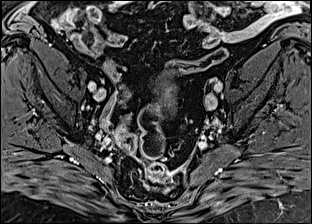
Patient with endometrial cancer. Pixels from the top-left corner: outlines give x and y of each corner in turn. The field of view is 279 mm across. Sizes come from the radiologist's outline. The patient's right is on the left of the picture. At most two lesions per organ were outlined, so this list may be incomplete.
- Edge of the uterus: 34 mm in long axis; <outline>159 82 173 84 178 88 174 117 168 114 163 102 154 93 154 86</outline>
Post-contrast fat-suppressed T1-weighted MRI, axial slice.